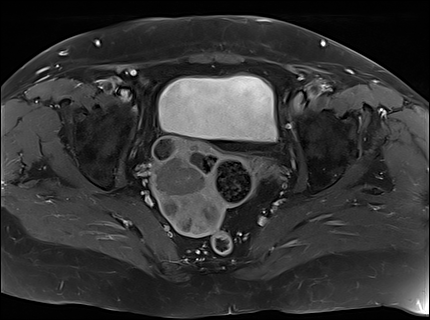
Picture 1: Axial slice of a post-contrast fat-suppressed T1-weighted MRI.
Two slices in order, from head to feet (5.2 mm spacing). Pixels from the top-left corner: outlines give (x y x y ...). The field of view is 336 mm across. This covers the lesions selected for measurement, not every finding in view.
The picture shows the uterus with the tumor inside it, 88 × 72 mm; outline (175 134 208 143 218 150 244 158 255 174 256 185 253 196 230 209 218 229 206 236 190 237 180 234 160 213 149 183 151 148 162 136).
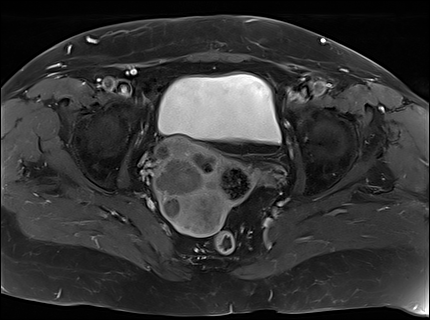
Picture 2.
The uterus with the tumor inside it is seen (85 mm in long axis); outline (169 135 183 136 219 153 242 159 254 172 255 184 250 194 235 204 222 226 207 236 191 236 179 231 166 219 159 207 151 174 156 146).
The tumor in the uterus proved to be endometrioid endometrial carcinoma.